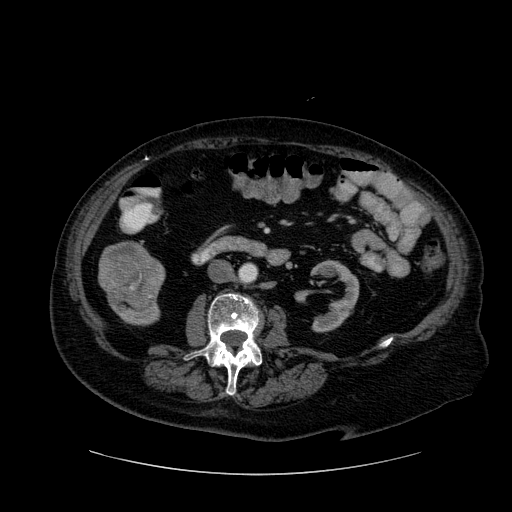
Picture 1: Contrast-enhanced CT, axial slice, soft-tissue window.
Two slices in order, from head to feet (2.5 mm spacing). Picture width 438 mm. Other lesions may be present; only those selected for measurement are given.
The picture shows a tumor in the right kidney, 6.0 × 5.0 cm.
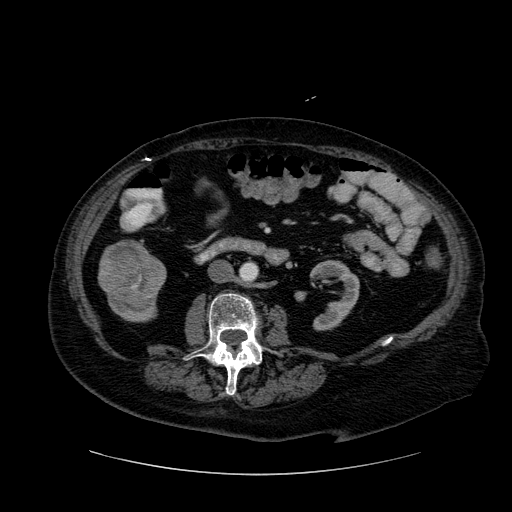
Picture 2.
Tumor in the right kidney: 6.0 × 5.7 cm.
The tumor in the right kidney proved to be renal cell carcinoma of the clear cell type.